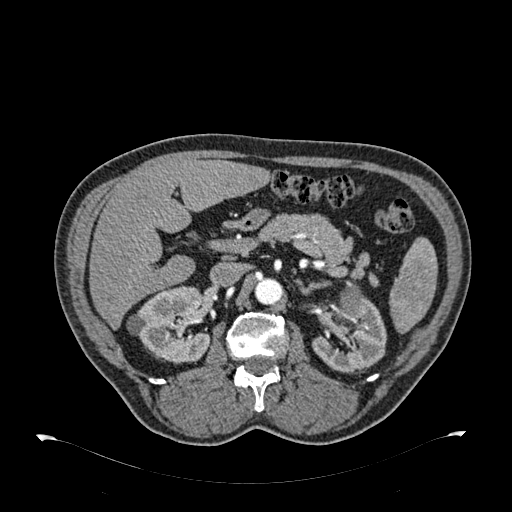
Picture 1: Contrast-enhanced CT (arterial phase), axial slice, soft-tissue window (W 400, L 40).
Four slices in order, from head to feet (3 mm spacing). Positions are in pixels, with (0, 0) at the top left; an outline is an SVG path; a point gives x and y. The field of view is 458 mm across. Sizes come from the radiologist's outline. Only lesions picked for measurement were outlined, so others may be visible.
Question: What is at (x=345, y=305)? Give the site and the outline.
Answer: Edge of the tumor in the left kidney, 35 × 20 mm; outline M350 285H355L359 288L361 294L360 303L357 313L352 319L340 320L337 317L340 307V293L342 289Z.
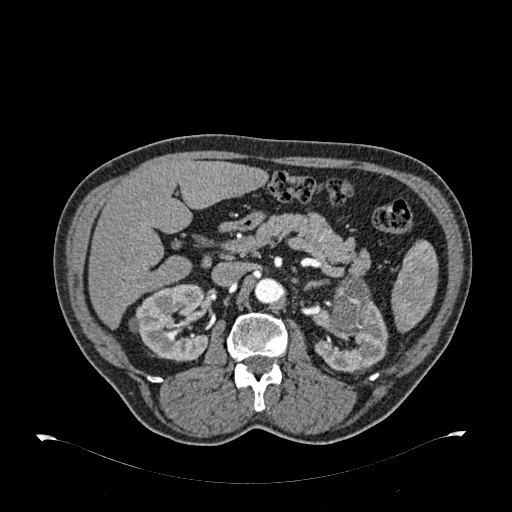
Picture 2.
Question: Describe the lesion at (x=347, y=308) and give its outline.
Answer: Edge of the tumor in the left kidney, 54 mm in long axis; outline M353 275L360 277L366 282L369 291L368 302L360 319L355 327L350 329H331L329 325L334 293L337 286L347 276Z.
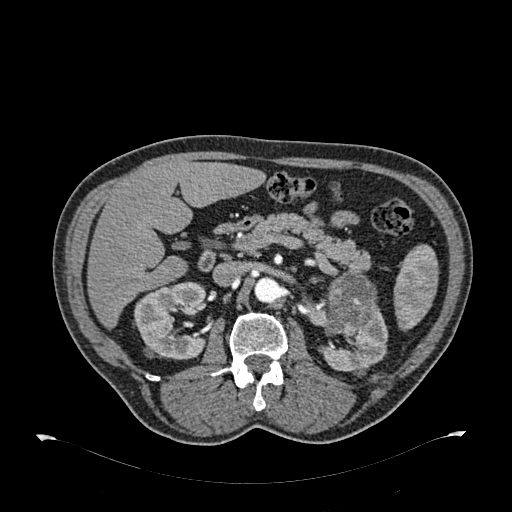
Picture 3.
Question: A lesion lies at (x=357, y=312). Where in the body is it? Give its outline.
Answer: Edge of the tumor in the left kidney, 63 × 44 mm; outline M357 272L373 284L376 291L375 304L370 315L353 334L340 332L326 334L324 326L328 317L329 287L334 279L344 273Z.
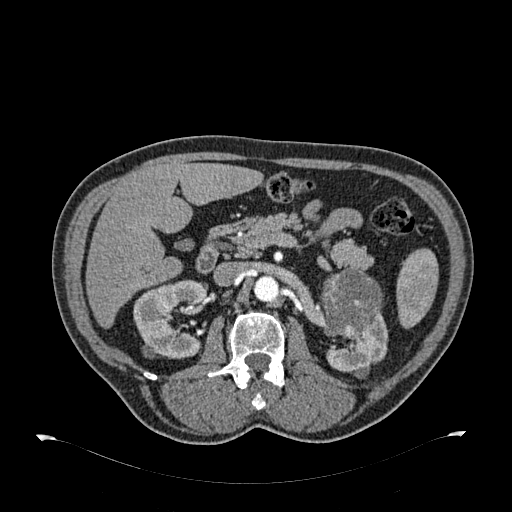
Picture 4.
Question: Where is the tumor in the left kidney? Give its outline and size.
Answer: Outline M358 269L380 287L382 298L379 310L371 323L355 337L328 335L323 328V284L327 277L340 271Z, 65 mm in long axis.
Tissue diagnosis of the tumor in the left kidney: clear cell RCC.